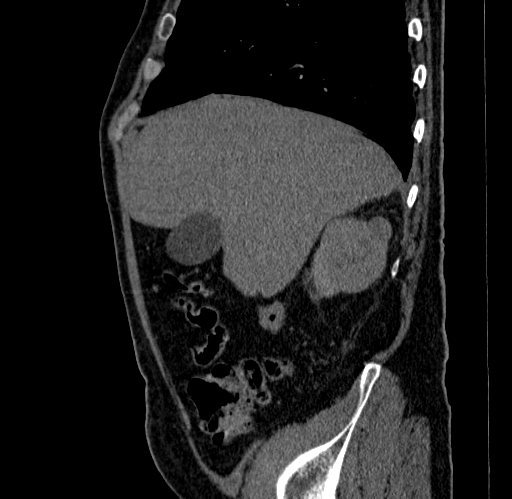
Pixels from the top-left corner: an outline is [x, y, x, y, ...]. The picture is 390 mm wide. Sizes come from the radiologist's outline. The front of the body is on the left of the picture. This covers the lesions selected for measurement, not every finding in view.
A right renal mass is seen (67 mm in long axis, averaging 55 HU); outline [375, 217, 385, 218, 390, 228, 391, 238, 387, 246, 389, 247, 382, 271, 371, 285, 359, 292, 339, 292, 319, 264, 319, 259, 326, 250, 322, 247, 324, 230, 327, 229, 327, 226, 335, 218, 356, 218, 362, 222, 369, 221].
Delayed-phase CT, sagittal reformat, soft-tissue window (W 450, L 110).